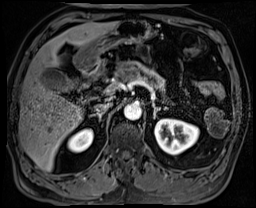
Picture 1: Post-contrast fat-suppressed T1-weighted MRI, axial slice.
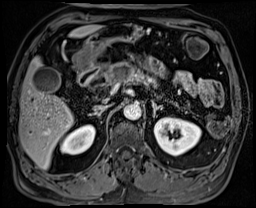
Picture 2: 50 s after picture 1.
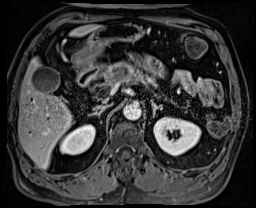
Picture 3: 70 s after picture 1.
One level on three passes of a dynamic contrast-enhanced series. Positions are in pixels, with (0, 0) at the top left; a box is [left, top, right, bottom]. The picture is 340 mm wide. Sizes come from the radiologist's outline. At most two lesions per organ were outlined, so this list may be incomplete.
FINDINGS: A tumor in the head of the pancreas is seen (22 × 20 mm); box [112, 65, 128, 80].
IMPRESSION: Pathology of the tumor in the head of the pancreas: pancreatic ductal adenocarcinoma.